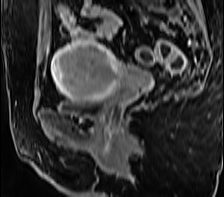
Sagittal reformat of a post-contrast fat-suppressed T1-weighted MRI.
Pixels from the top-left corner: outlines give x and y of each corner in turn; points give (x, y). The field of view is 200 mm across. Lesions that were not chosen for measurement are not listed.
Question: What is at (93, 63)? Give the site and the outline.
Answer: Uterus (wall and tumor together), 66 mm in long axis; <outline>94 38 111 51 120 65 119 86 101 102 72 102 56 86 51 60 57 49 72 40</outline>.
The tumor in the uterus proved to be endometrioid endometrial carcinoma.